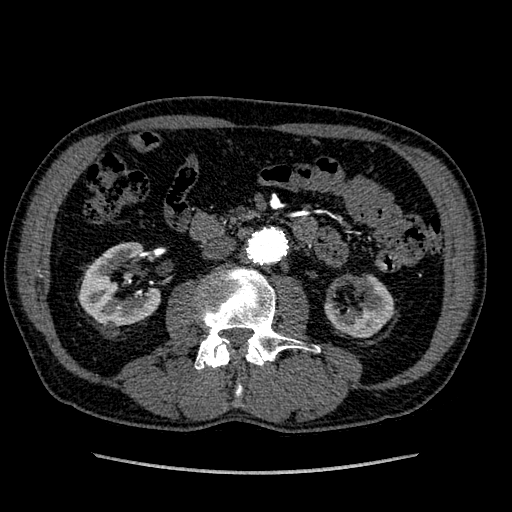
Picture 1: CT, axial slice, soft-tissue window (W 450, L 110).
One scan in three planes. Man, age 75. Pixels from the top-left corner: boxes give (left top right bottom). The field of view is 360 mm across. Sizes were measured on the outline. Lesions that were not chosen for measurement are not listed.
FINDINGS: The picture shows a lesion in the right kidney, 1.3 × 1.2 cm, about 25 HU; box (101 321 117 339).
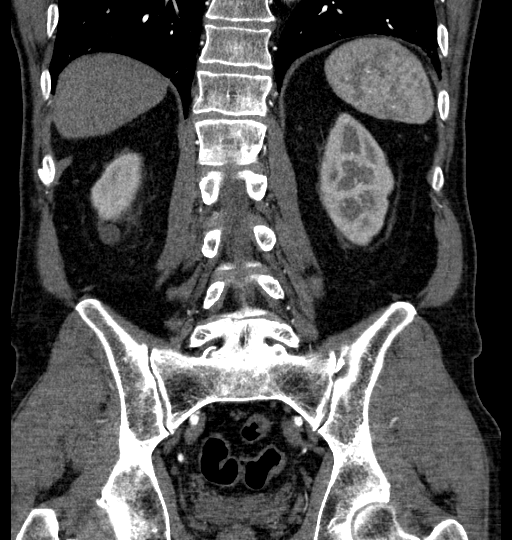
Picture 2: CT, coronal reformat, soft-tissue window (W 450, L 110).
FINDINGS: The picture shows a lesion in the right kidney, 1.4 × 1.3 cm, about 20 HU; box (101 225 118 241).
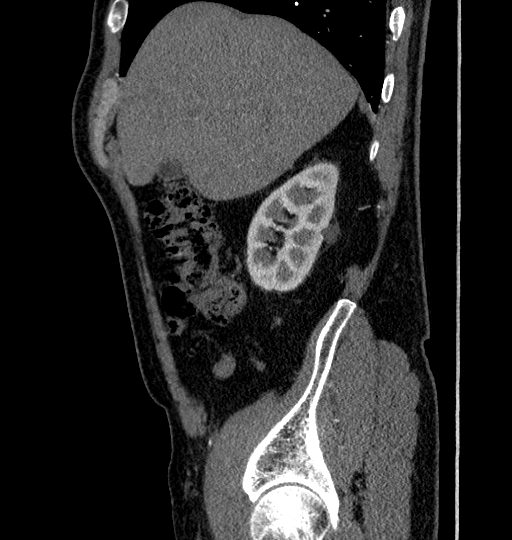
Picture 3: CT, sagittal reformat, soft-tissue window (W 450, L 110).
FINDINGS: A lesion in the right kidney is seen (1.4 cm in long axis, mean 25 HU); box (321 225 339 241).
Whole lesion in the right kidney: 1.3 × 1.2 cm across and 1.2 cm from top to bottom; volume about 1.0 mL.